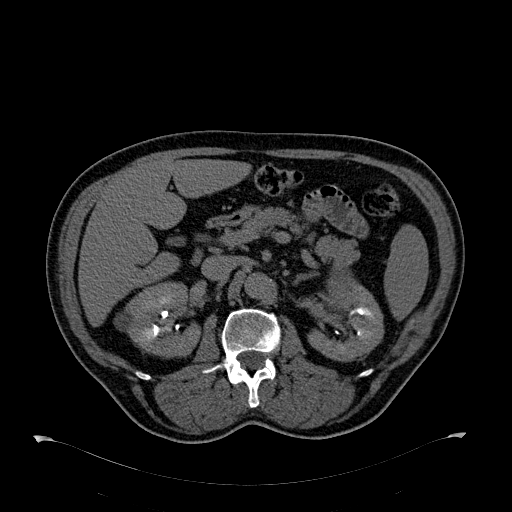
Picture 1: Delayed-phase CT, axial slice, soft-tissue window (W 450, L 110), mean of 3 thin slices.
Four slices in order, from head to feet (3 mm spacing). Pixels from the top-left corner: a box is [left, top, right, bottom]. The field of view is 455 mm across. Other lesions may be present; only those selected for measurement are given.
FINDINGS: Edge of the tumor in the left kidney: 2.8 × 2.4 cm; box [326, 268, 355, 296].
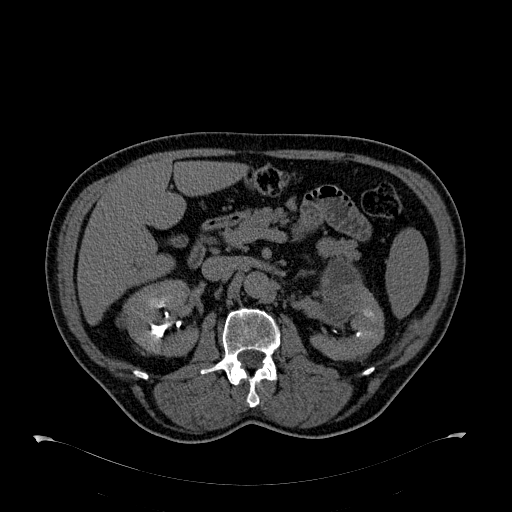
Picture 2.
FINDINGS: The edge of the tumor in the left kidney is seen (3.9 cm in long axis); box [321, 261, 362, 304].
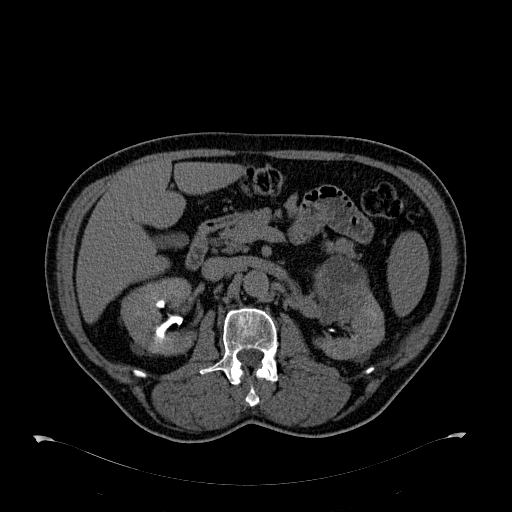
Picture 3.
FINDINGS: Outer part of the tumor in the left kidney: 5.2 cm in long axis; box [315, 255, 368, 311].
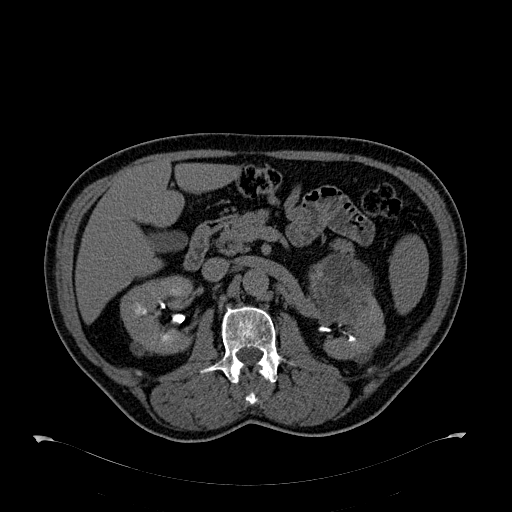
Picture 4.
FINDINGS: Tumor in the left kidney: 6.0 × 5.6 cm, averaging 25 HU; box [309, 253, 371, 318].
IMPRESSION: The tumor in the left kidney proved to be renal cell carcinoma of the clear cell type.